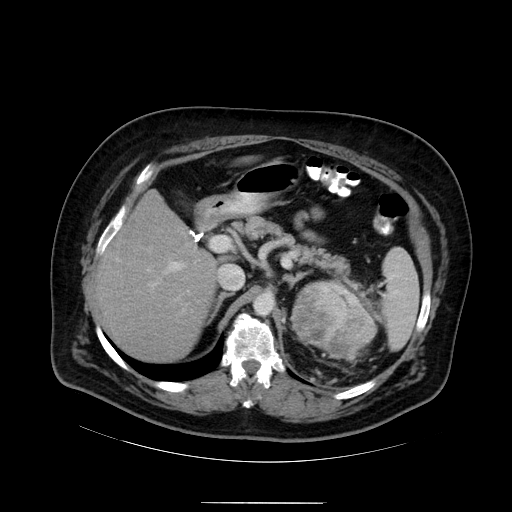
Picture 1: Contrast-enhanced CT, axial slice, soft-tissue window (W 350, L 50).
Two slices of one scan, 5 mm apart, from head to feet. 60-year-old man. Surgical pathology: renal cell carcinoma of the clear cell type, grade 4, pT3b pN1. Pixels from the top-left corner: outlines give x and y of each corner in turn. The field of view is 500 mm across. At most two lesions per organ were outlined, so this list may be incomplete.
FINDINGS: A tumor in the left kidney is seen (8.7 cm in long axis, mean 80 HU); <outline>320 280 339 281 359 290 370 301 375 316 376 333 355 358 330 356 295 333 292 309 298 293 307 284</outline>.
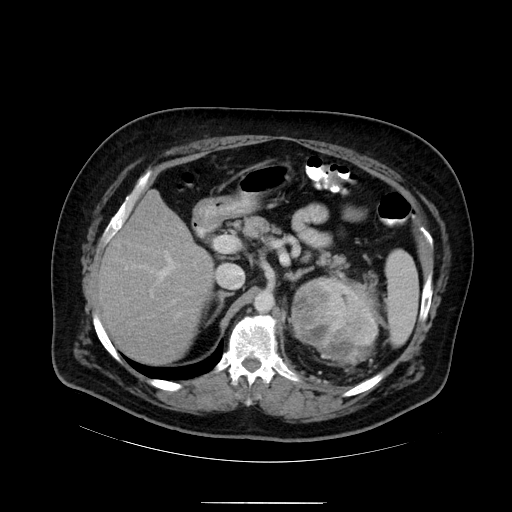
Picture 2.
FINDINGS: Tumor in the left kidney: 9.7 cm in long axis, about 80 HU; <outline>323 276 341 276 372 286 377 296 380 318 375 344 368 358 356 363 327 359 319 350 296 337 292 327 291 308 300 286</outline>.